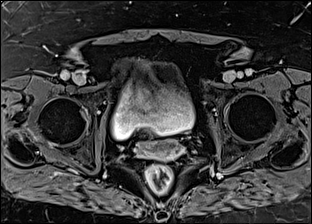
Post-contrast fat-suppressed T1-weighted MRI, axial slice.
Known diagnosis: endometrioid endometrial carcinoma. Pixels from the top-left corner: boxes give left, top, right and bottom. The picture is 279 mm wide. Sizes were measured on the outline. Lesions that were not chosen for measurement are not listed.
The edge of the uterus is seen (18 × 16 mm); <box>151 140 170 158</box>.